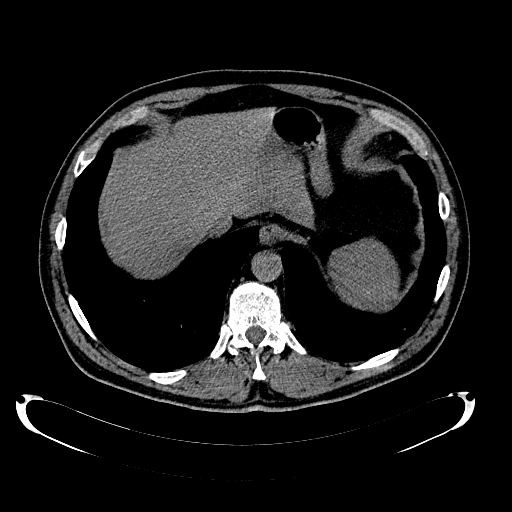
Axial slice of a contrast-enhanced CT (delayed phase), soft-tissue window.
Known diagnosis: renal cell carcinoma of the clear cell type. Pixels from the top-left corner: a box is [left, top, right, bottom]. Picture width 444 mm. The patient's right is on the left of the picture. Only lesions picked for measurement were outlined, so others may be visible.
[{"finding": "lesion in the liver", "details": "8 × 5 mm", "box": "[284, 209, 292, 214]"}]